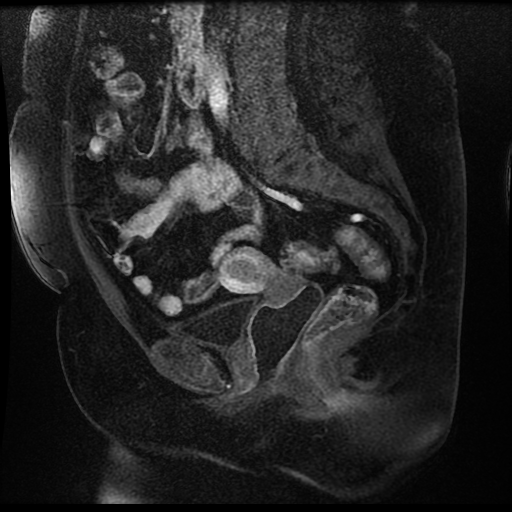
Picture 1: Sagittal slice of a post-contrast fat-suppressed T1-weighted MRI.
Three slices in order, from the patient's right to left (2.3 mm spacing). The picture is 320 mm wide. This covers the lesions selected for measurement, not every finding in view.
The picture shows the tumor-bearing uterus, 3.6 × 3.0 cm.
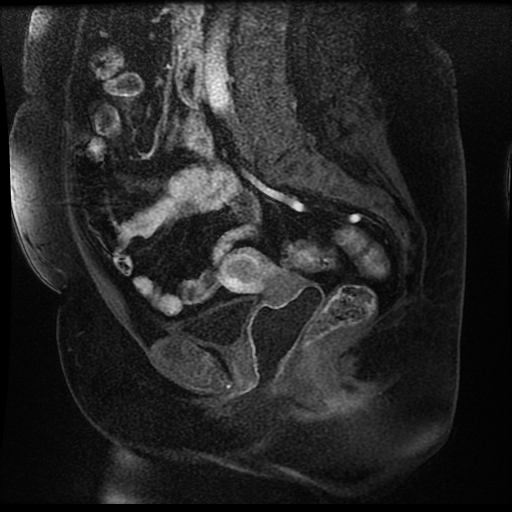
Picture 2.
The tumor-bearing uterus is seen (3.7 cm in long axis).
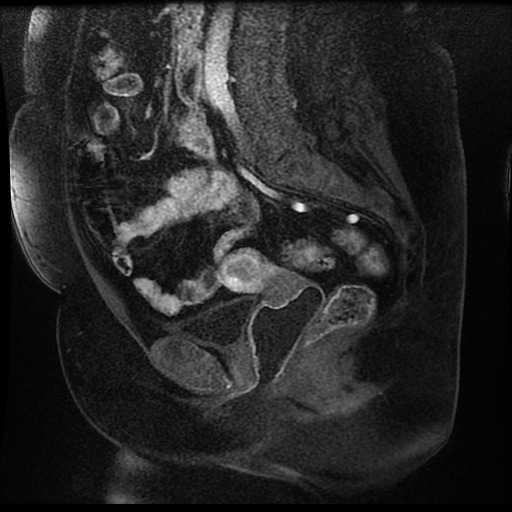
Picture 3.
Tumor-bearing uterus: 3.6 × 2.9 cm.
The tumor in the uterus proved to be endometrial carcinoma, endometrioid type.